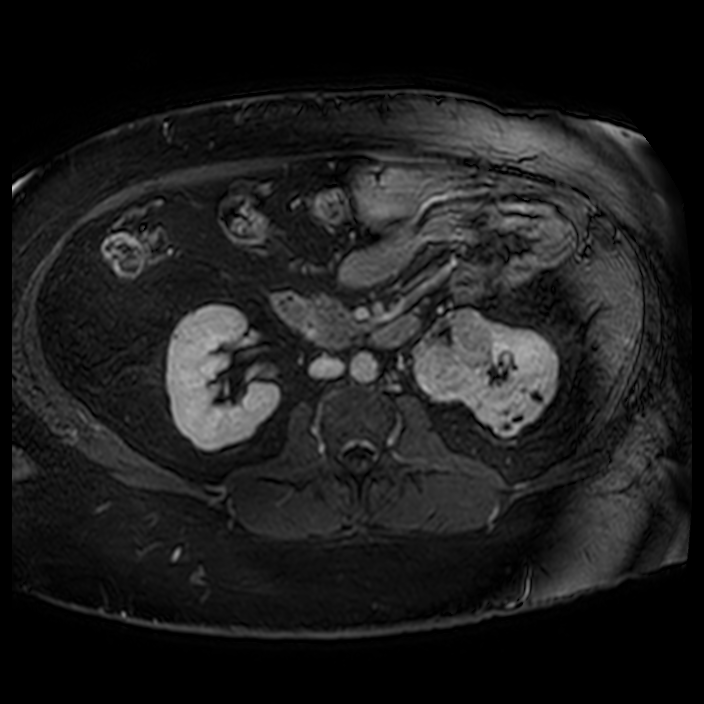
Picture 1: Axial slice of a post-contrast fat-suppressed T1-weighted MRI.
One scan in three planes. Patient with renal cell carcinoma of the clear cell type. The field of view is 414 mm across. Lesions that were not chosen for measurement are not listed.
FINDINGS: A tumor in the left kidney is seen (5.8 × 4.4 cm).
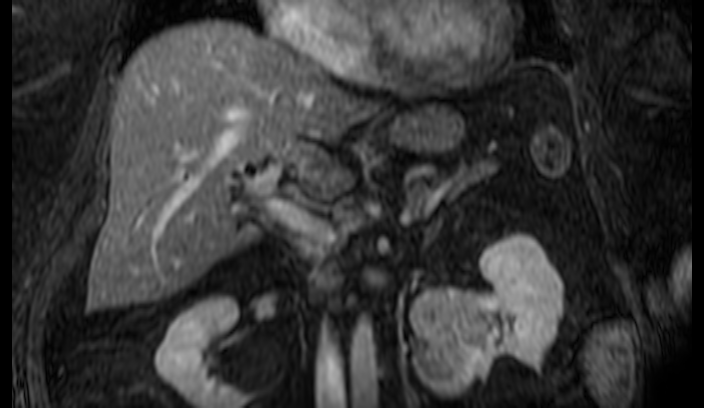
Picture 2: Post-contrast fat-suppressed T1-weighted MRI, coronal reformat.
FINDINGS: A tumor in the left kidney is seen (6.9 × 4.5 cm).
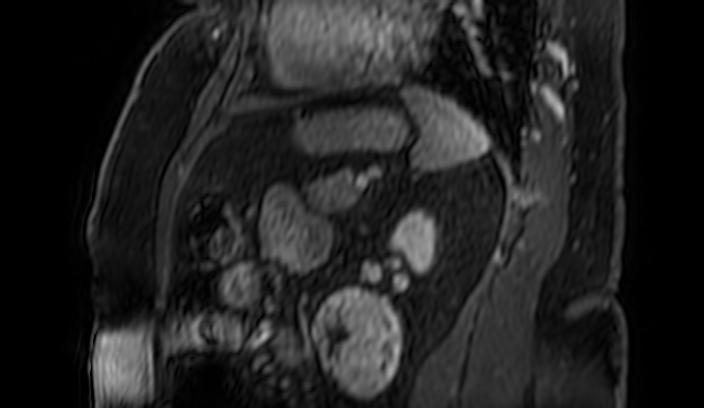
Picture 3: Sagittal reformat of a post-contrast fat-suppressed T1-weighted MRI.
FINDINGS: Tumor in the left kidney: 6.9 cm in long axis.
In three dimensions the tumor in the left kidney is 5.8 × 4.4 cm across and 6.8 cm from top to bottom, with a volume near 82 mL. Pathologic stage pT1b, which fits its size.